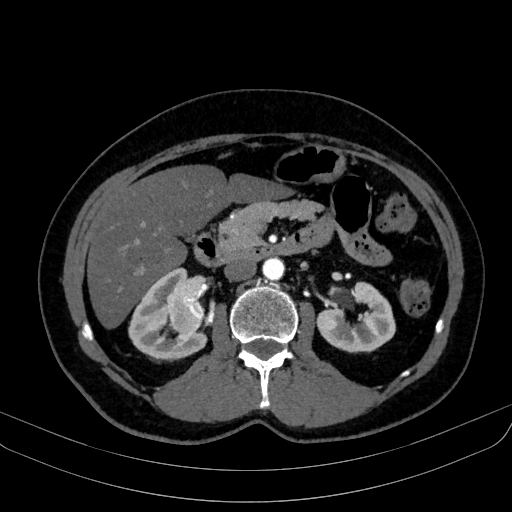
Picture 1: Axial slice of an arterial-phase CT, soft-tissue window (W 400, L 90).
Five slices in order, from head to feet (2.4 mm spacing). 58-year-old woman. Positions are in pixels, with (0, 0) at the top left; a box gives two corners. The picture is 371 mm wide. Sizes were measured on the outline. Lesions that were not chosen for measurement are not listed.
[{"finding": "mass in the right kidney", "details": "32 mm in long axis, averaging 160 HU", "box": "x1=167 y1=293 x2=202 y2=332"}]
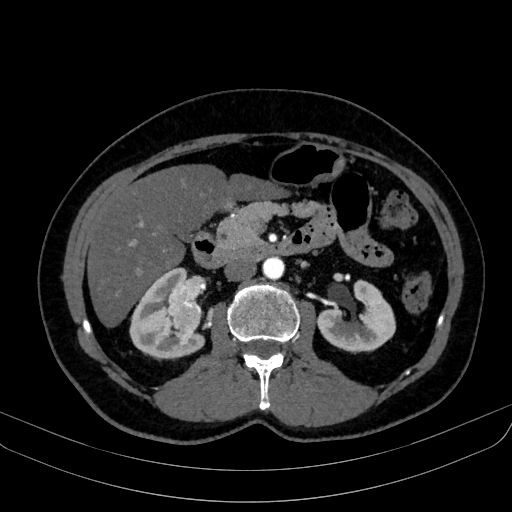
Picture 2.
[{"finding": "mass in the right kidney", "details": "31 × 23 mm, averaging 155 HU", "box": "x1=167 y1=294 x2=200 y2=331"}]
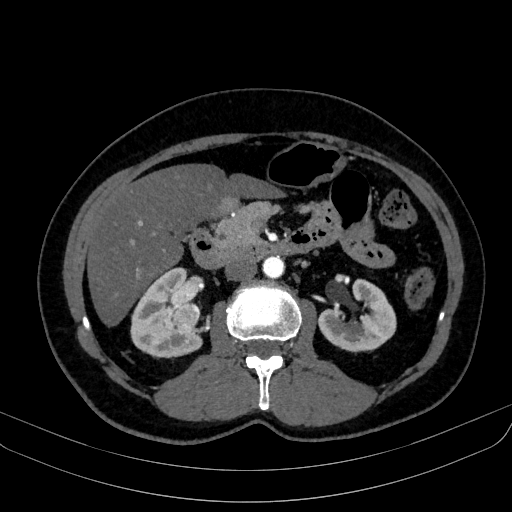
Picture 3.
[{"finding": "mass in the right kidney", "details": "21 × 18 mm, about 145 HU", "box": "x1=173 y1=303 x2=199 y2=328"}]
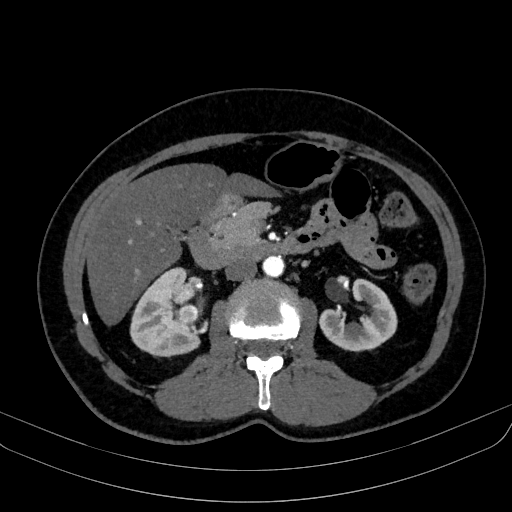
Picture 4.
[{"finding": "edge of the mass in the right kidney", "details": "15 × 13 mm", "box": "x1=178 y1=305 x2=197 y2=322"}]
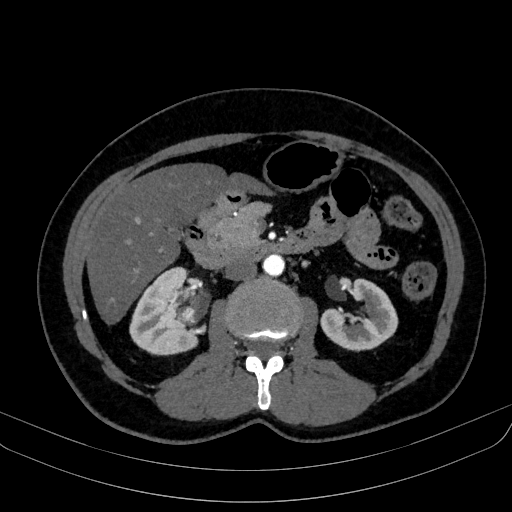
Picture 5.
[{"finding": "edge of the mass in the right kidney", "details": "10 × 8 mm", "box": "x1=182 y1=307 x2=194 y2=319"}]